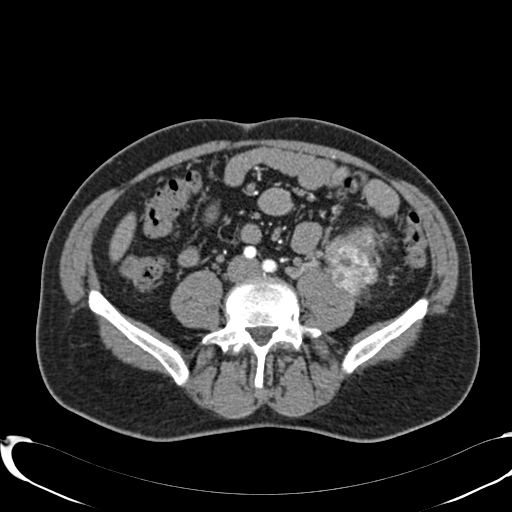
Picture 1: Axial slice of a contrast-enhanced CT (arterial phase), soft-tissue window, mean of 3 thin slices.
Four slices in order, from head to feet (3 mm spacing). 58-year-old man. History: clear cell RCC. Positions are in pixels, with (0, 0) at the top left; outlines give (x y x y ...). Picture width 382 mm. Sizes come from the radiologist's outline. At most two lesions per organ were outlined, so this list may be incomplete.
Outlined region in the left kidney: 5.4 cm in long axis; outline (364 225 373 225 385 233 387 241 384 277 376 289 369 292 346 291 328 275 322 260 323 248 329 239).
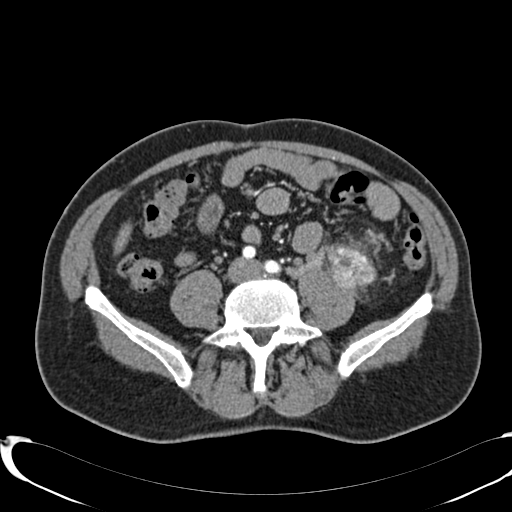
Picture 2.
The picture shows the outer part of the outlined region in the left kidney, 5.3 cm in long axis; outline (367 228 376 228 383 233 386 243 379 280 366 292 348 292 329 276 325 251 329 245).
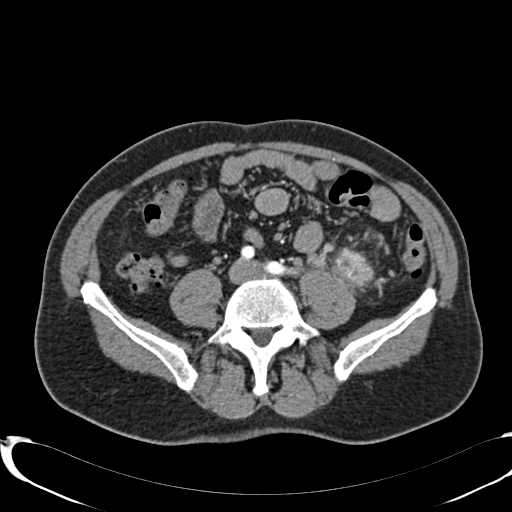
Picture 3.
The edge of the outlined region in the left kidney is seen (3.7 × 2.7 cm); outline (344 247 351 247 367 255 375 272 375 280 372 286 363 290 353 289 338 279 333 269 333 257 337 250).
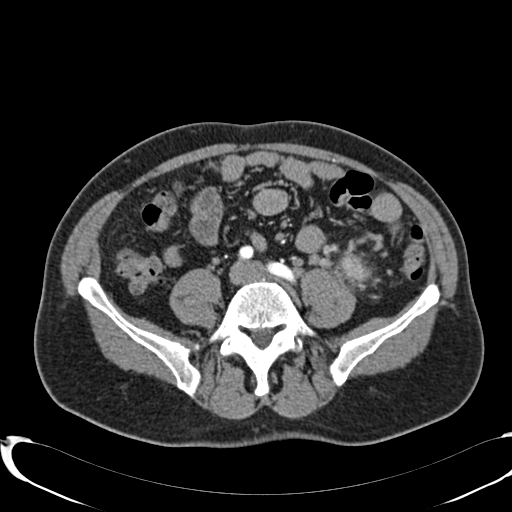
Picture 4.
The edge of the outlined region in the left kidney is seen (3.1 cm in long axis); outline (342 254 359 255 370 261 372 265 373 272 372 276 366 280 346 280 337 276 335 272 334 261 337 256).